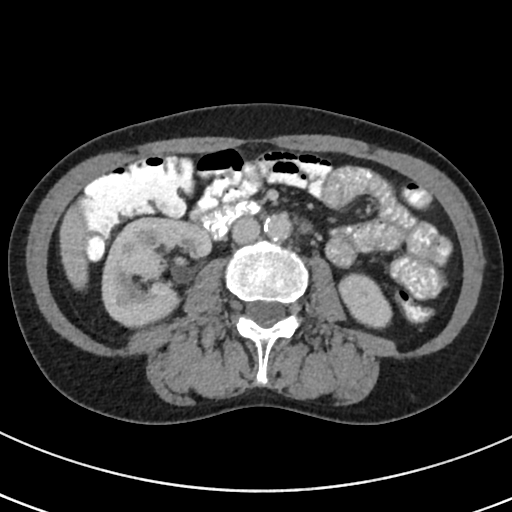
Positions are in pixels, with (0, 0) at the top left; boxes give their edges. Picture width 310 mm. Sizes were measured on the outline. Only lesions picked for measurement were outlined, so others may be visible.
A retroperitoneal lymph node is seen (0.7 cm in short axis); box (left=300, top=223, right=311, bottom=234).
CT, axial slice, soft-tissue window, mean of 3 thin slices.